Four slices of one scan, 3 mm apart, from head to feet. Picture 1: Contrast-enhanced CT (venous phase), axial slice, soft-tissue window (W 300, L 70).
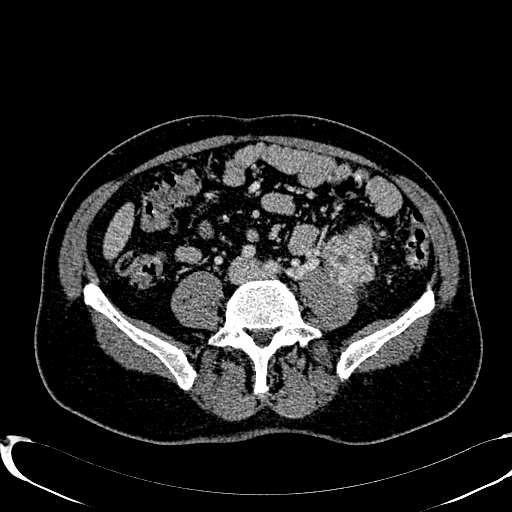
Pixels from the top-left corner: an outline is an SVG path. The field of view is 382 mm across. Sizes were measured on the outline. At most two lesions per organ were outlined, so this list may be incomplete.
FINDINGS: Edge of the outlined region in the left kidney: 51 × 40 mm; outline M359 224L369 227L372 235L368 257L374 275L372 280L349 291L338 285L325 270L322 251L326 242L333 236Z.
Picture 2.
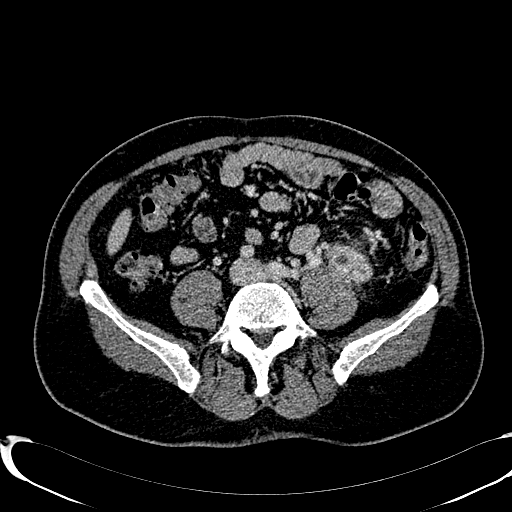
FINDINGS: Edge of the outlined region in the left kidney: 40 × 32 mm; outline M350 240L362 241L364 244L372 274L370 279L360 283L350 284L337 277L330 268L326 258V250L331 244L337 242L343 243Z.
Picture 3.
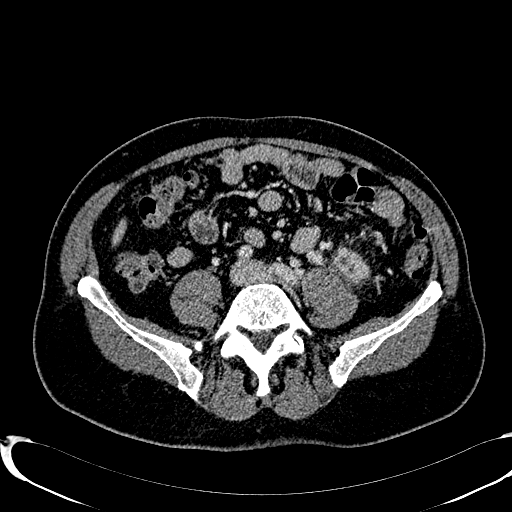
FINDINGS: Outer part of the outlined region in the left kidney: 31 mm in long axis; outline M344 248L352 250L359 254L365 260L369 268V274L368 276L361 280H353L342 275L334 267L332 263V258L334 252L339 249Z.
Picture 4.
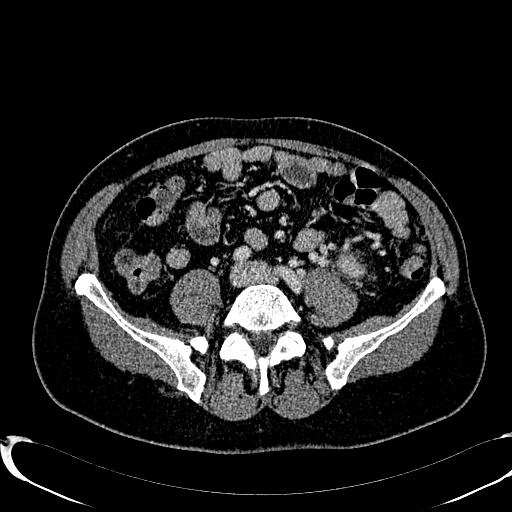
FINDINGS: Edge of the outlined region in the left kidney: 24 mm in long axis; outline M340 255L353 256L364 264L365 272L359 277H350L338 268L336 260Z.